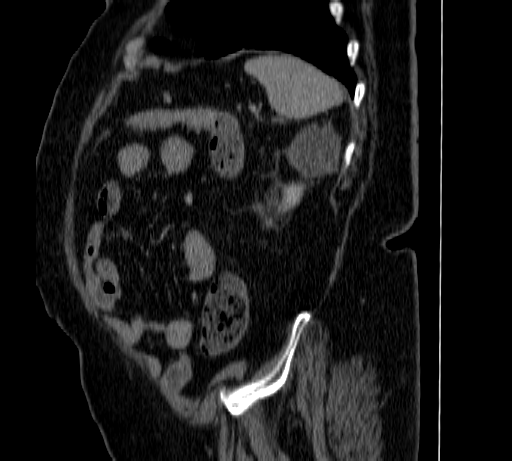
Contrast-enhanced CT, sagittal reformat, soft-tissue window.
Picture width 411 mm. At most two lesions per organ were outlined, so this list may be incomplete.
A left renal mass is seen (4.7 × 4.3 cm).